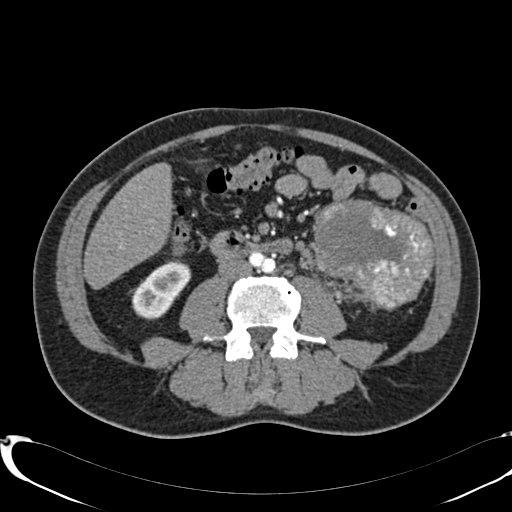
Arterial-phase CT, axial slice, soft-tissue window, mean of 3 thin slices.
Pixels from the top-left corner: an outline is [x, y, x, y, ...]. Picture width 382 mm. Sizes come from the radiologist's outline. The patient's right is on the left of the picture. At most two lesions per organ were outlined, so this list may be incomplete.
[{"finding": "region outlined for the tumor in the left kidney", "details": "9.6 × 6.8 cm", "outline": "[341, 201, 369, 201, 406, 213, 424, 224, 432, 241, 433, 256, 418, 294, 404, 303, 386, 308, 373, 302, 355, 283, 324, 272, 318, 263, 314, 239, 314, 224, 319, 210]"}]
Pathology of the tumor in the left kidney: renal cell carcinoma of the clear cell type.